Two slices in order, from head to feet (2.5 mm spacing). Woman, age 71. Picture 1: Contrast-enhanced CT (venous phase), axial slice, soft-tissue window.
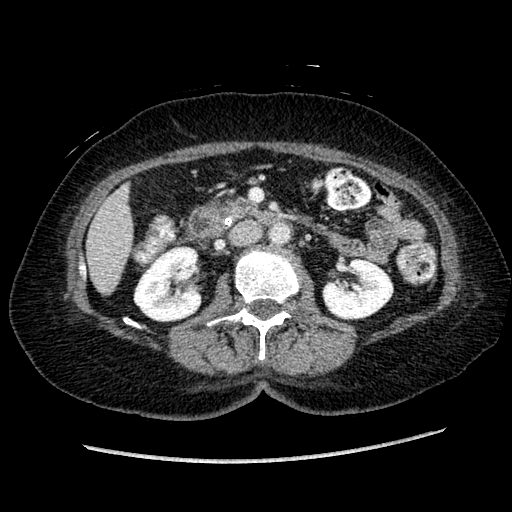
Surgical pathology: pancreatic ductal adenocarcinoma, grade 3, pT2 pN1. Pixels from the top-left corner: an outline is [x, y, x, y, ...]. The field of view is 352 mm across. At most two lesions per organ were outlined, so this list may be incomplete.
The picture shows a mass in the head of the pancreas, 17 mm in long axis; outline [242, 197, 250, 202, 250, 209, 244, 218, 237, 218, 228, 214, 226, 205, 227, 201, 231, 200, 234, 201, 237, 198].
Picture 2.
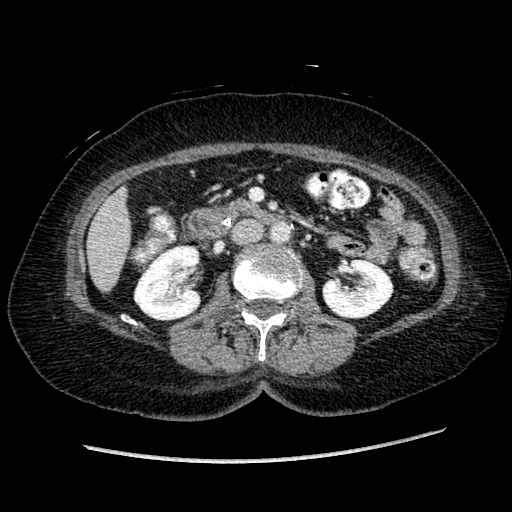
Edge of the mass in the head of the pancreas: 15 × 9 mm; outline [240, 198, 243, 198, 249, 202, 249, 206, 247, 209, 237, 214, 230, 213, 229, 210, 230, 202].